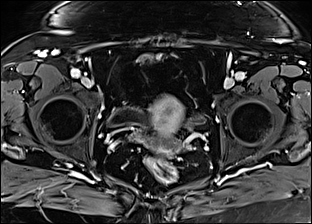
Axial slice of a post-contrast fat-suppressed T1-weighted MRI.
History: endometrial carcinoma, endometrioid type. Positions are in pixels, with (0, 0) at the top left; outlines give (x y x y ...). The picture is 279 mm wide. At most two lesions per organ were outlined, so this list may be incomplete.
The picture shows the outer part of the tumor in the uterus, 28 mm in long axis; outline (172 102 177 105 177 111 169 118 168 124 163 130 157 129 155 123 163 105 165 103).